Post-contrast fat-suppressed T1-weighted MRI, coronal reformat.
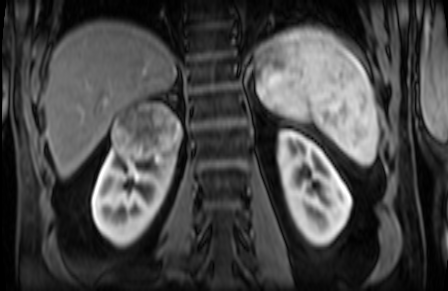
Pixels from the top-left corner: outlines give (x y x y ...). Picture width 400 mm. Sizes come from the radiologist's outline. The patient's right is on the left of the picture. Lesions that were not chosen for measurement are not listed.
- Right renal mass: 6.5 cm in long axis; outline (140 101 161 101 166 104 180 123 182 135 180 141 162 153 145 158 118 155 110 138 116 115)
Pathology of the right renal mass: clear cell RCC.